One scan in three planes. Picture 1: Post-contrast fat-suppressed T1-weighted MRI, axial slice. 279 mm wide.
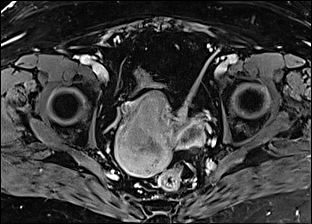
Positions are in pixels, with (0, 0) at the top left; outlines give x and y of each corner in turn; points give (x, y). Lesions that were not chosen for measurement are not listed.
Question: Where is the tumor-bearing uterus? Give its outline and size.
Answer: <outline>156 90 165 97 163 119 171 157 157 173 150 176 135 176 124 171 115 157 115 136 123 115 121 106 125 102</outline>, 80 mm in long axis.
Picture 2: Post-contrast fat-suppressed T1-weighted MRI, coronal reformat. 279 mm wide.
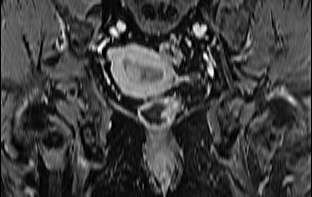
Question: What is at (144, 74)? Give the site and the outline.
Answer: Tumor-bearing uterus, 59 × 47 mm; <outline>128 43 136 43 154 49 171 68 169 88 161 95 131 97 123 93 110 70 113 54 119 47</outline>.
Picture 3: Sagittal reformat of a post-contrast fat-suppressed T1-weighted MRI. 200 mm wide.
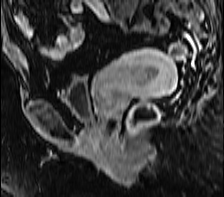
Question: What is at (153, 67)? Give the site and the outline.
Answer: Tumor-bearing uterus, 82 × 48 mm; <outline>152 47 171 58 176 67 176 83 171 93 159 97 132 97 120 111 110 115 102 113 94 106 91 86 95 74 125 52</outline>.
Over the whole scan the tumor-bearing uterus measures 80 × 55 × 66 mm (long axis, short axis, height), about 120 mL.
Pathology of the tumor in the uterus: endometrioid adenocarcinoma of the endometrium.